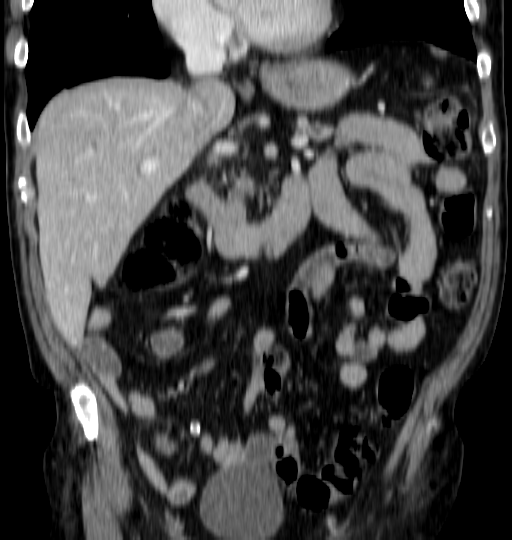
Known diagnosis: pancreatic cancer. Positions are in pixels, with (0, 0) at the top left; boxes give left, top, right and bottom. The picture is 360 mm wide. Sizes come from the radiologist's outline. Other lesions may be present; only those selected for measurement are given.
- Tumor in the pancreas: 24 × 10 mm, averaging 55 HU; <box>228 181 261 194</box>
Coronal reformat of a contrast-enhanced CT, soft-tissue window (W 360, L 60).